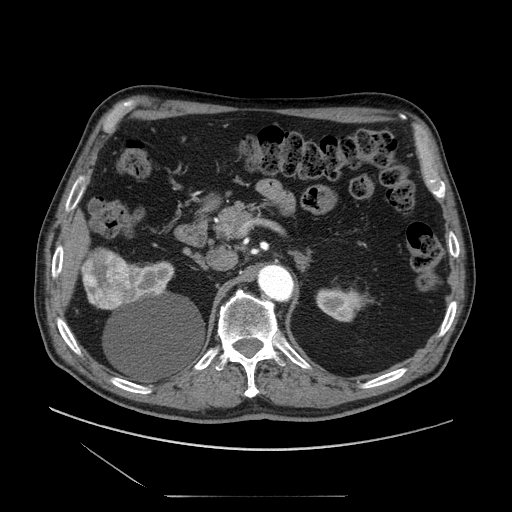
Picture 1: Axial slice of a contrast-enhanced CT (arterial phase), soft-tissue window (W 400, L 50).
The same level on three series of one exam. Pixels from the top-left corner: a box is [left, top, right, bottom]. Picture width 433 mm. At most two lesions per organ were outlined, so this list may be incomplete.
[{"finding": "tumor in the right kidney", "details": "54 mm in long axis, averaging 90 HU", "box": "[81, 247, 131, 308]"}, {"finding": "left adrenal lesion", "details": "20 × 11 mm, about 30 HU", "box": "[293, 251, 309, 271]"}]
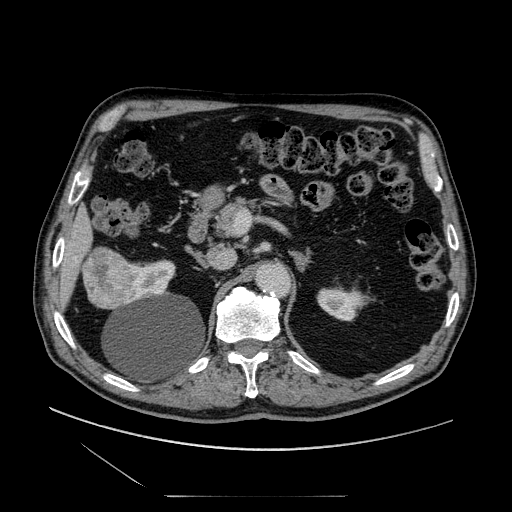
Picture 2: Axial slice of a contrast-enhanced CT (venous phase), soft-tissue window (W 350, L 50).
[{"finding": "tumor in the right kidney", "details": "55 × 43 mm, averaging 80 HU", "box": "[83, 246, 133, 308]"}, {"finding": "left adrenal lesion", "details": "19 mm in long axis, mean 40 HU", "box": "[293, 251, 307, 271]"}]
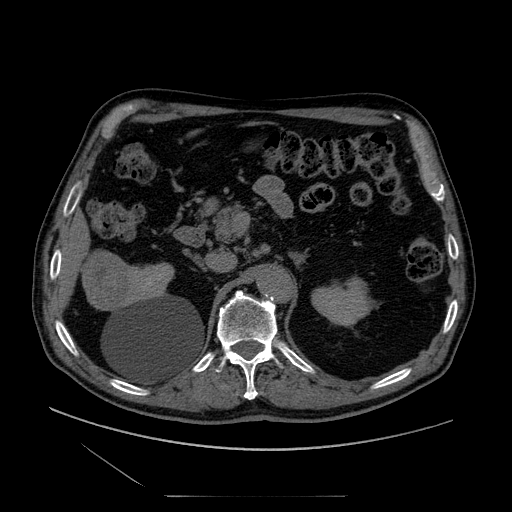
Picture 3: Delayed-phase CT, axial slice, soft-tissue window (W 450, L 110).
[{"finding": "tumor in the right kidney", "details": "54 mm in long axis, about 55 HU", "box": "[81, 249, 132, 310]"}, {"finding": "left adrenal lesion", "details": "15 × 8 mm, averaging 30 HU", "box": "[292, 252, 301, 269]"}]
Mean attenuation of the tumor in the right kidney: 90 HU on picture 1 (arterial phase), 80 HU on picture 2 (venous phase) and 55 HU on picture 3 (delayed phase).
Pathology of the tumor in the right kidney: clear cell renal cell carcinoma.